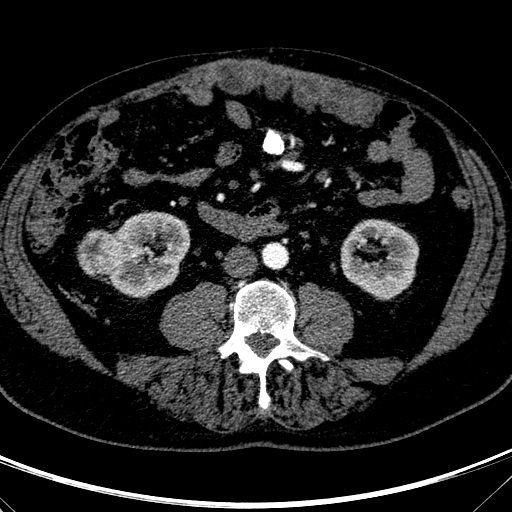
Picture 1: Axial slice of a contrast-enhanced CT (arterial phase), soft-tissue window (W 300, L 70).
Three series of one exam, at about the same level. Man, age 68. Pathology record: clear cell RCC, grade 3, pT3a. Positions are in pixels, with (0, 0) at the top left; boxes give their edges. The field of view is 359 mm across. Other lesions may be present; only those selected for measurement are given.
[{"finding": "mass in the right kidney", "details": "34 × 32 mm, averaging 95 HU", "box": "(left=78, top=229, right=124, bottom=276)"}]
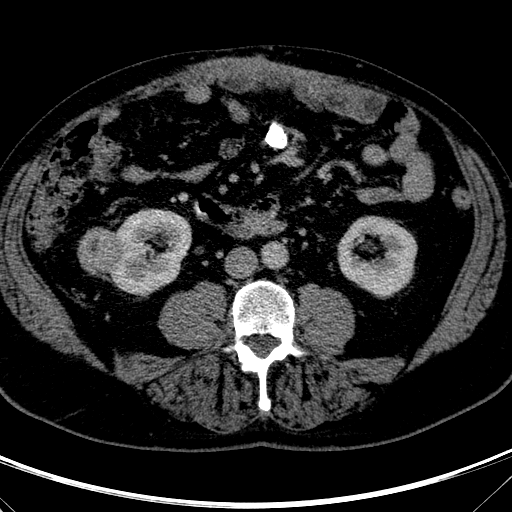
Picture 2: Contrast-enhanced CT (venous phase), axial slice, soft-tissue window (W 300, L 70), mean of 3 thin slices.
[{"finding": "mass in the right kidney", "details": "34 mm in long axis, mean 70 HU", "box": "(left=77, top=227, right=124, bottom=273)"}]
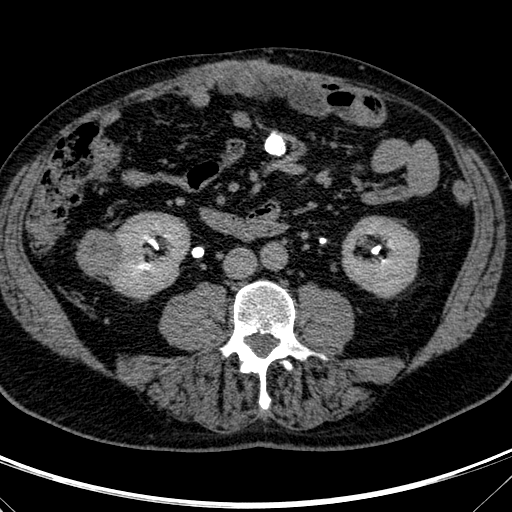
Picture 3: Axial slice of a delayed-phase CT, soft-tissue window (W 360, L 60).
[{"finding": "mass in the right kidney", "details": "35 × 34 mm, about 45 HU", "box": "(left=76, top=229, right=124, bottom=278)"}]
The mass in the right kidney measures 95 HU on picture 1 (arterial phase), 70 HU on picture 2 (venous phase) and 45 HU on picture 3 (delayed phase).